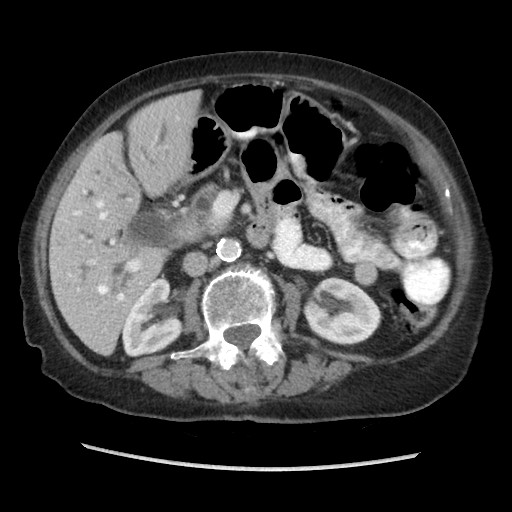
Contrast-enhanced CT, axial slice, soft-tissue window.
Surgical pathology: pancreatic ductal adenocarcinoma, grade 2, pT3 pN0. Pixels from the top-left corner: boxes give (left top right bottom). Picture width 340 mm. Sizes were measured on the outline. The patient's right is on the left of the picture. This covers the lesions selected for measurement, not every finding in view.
Mass in the head of the pancreas: 8 × 7 mm; box (195 215 205 226).